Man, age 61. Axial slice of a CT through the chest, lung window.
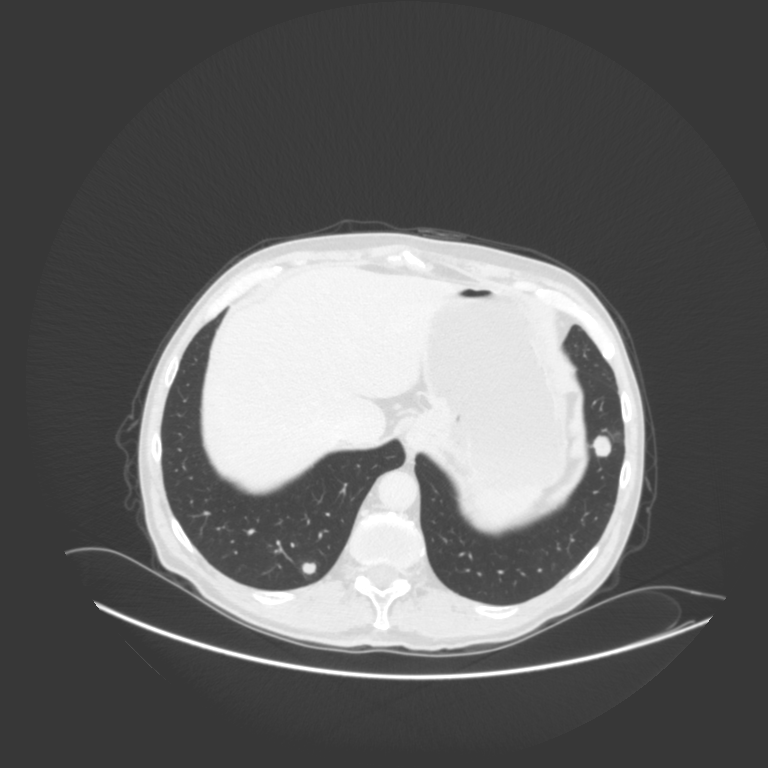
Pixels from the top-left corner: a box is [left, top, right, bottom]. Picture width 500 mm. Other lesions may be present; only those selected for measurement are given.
- Lesion in the left lung: 1.5 × 1.2 cm; box [593, 435, 611, 456]